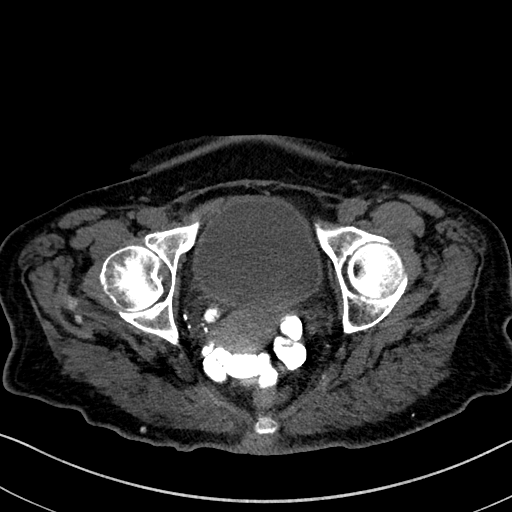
Picture 1: CT, axial slice, soft-tissue window (W 450, L 110).
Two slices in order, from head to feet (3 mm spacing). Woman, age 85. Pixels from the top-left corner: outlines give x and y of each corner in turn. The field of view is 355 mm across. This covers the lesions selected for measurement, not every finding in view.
- Tumor-bearing uterus: 50 mm in long axis, averaging 85 HU; <outline>241 310 276 315 280 318 273 334 263 347 249 352 237 351 217 342 210 334 212 326</outline>
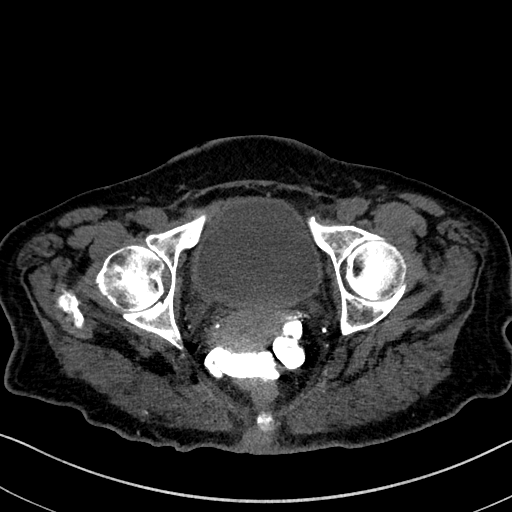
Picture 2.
- Tumor-bearing uterus: 55 × 30 mm, about 95 HU; <outline>262 309 283 314 285 317 285 322 264 347 257 350 239 350 218 342 208 335 212 324 237 310</outline>
The tumor in the uterus proved to be endometrioid adenocarcinoma of the endometrium.